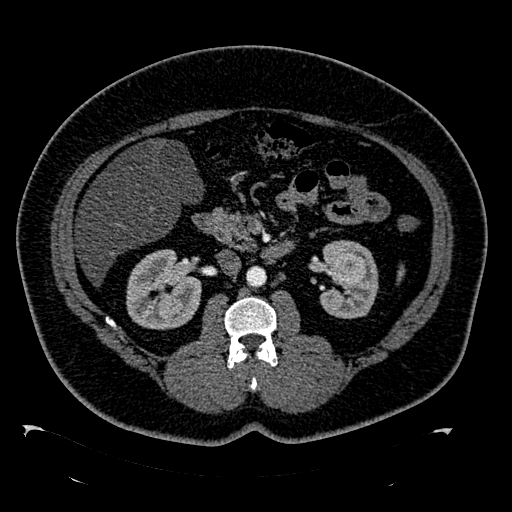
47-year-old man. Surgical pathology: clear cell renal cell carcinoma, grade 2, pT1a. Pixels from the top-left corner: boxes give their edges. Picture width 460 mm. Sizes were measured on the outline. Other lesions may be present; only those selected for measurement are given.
[{"finding": "mass in the left kidney", "details": "3.3 × 3.0 cm", "box": "(left=331, top=253, right=365, bottom=284)"}]
Contrast-enhanced CT, axial slice, soft-tissue window, mean of 3 thin slices.